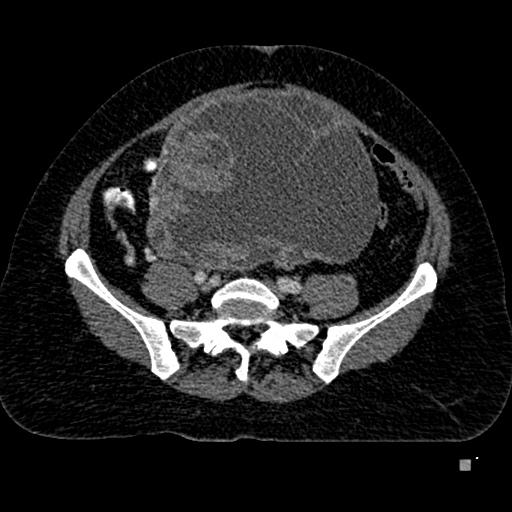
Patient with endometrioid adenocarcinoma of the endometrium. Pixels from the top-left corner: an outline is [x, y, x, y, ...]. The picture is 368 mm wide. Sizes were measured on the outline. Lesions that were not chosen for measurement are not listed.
FINDINGS: The picture shows the uterus with the tumor inside it, 17.0 × 12.8 cm; outline [270, 89, 292, 92, 331, 109, 346, 120, 356, 133, 374, 172, 377, 187, 377, 208, 374, 226, 366, 244, 354, 259, 341, 263, 291, 252, 273, 255, 232, 269, 208, 269, 160, 256, 150, 244, 147, 235, 147, 219, 150, 210, 150, 189, 168, 129, 180, 116, 198, 105, 220, 95, 239, 90].
Venous-phase CT, axial slice, soft-tissue window.